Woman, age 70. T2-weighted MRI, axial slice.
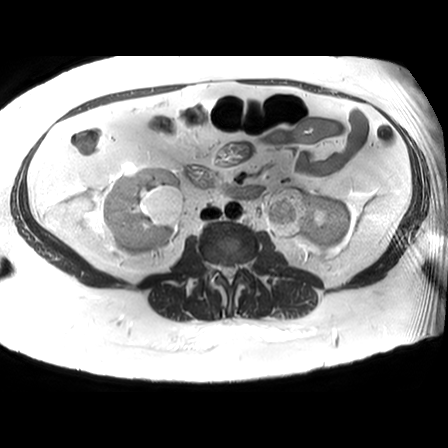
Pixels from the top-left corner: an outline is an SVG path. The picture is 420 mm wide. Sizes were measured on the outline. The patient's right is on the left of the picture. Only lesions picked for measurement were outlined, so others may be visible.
- Mass in the left kidney: 49 × 39 mm; outline M282 187H294L300 189L306 198V216L299 230L293 234L285 236L276 235L269 229L266 223L265 210L267 203L278 189Z
Pathology of the mass in the left kidney: clear cell renal cell carcinoma.